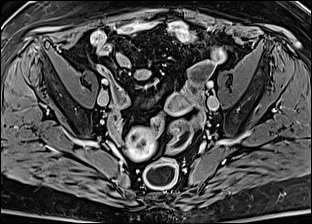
Axial slice of a post-contrast fat-suppressed T1-weighted MRI.
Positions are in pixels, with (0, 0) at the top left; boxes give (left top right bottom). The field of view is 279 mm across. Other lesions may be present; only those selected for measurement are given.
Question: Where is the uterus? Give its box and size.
Answer: Box (125 126 156 161), 3.2 × 2.9 cm.